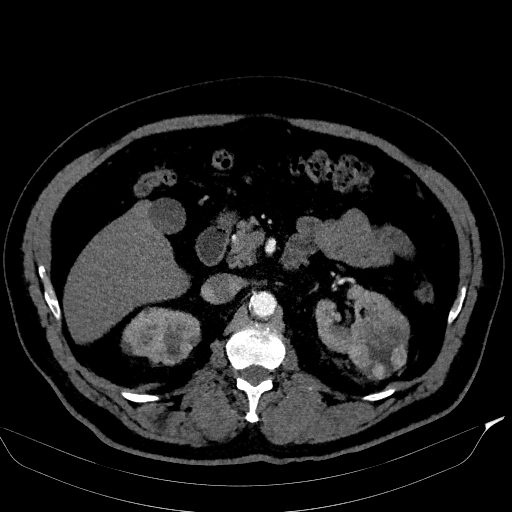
Picture 1: Axial slice of a contrast-enhanced CT (arterial phase), soft-tissue window (W 300, L 70).
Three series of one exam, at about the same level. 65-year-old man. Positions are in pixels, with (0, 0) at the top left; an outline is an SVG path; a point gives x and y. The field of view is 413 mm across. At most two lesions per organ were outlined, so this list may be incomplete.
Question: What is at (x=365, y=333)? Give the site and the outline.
Answer: Mass in the left kidney, 72 × 48 mm, averaging 40 HU; outline M369 292L386 297L405 317L409 327L404 361L396 371L376 380L366 377L349 353L350 336L356 319L355 305L359 296Z.
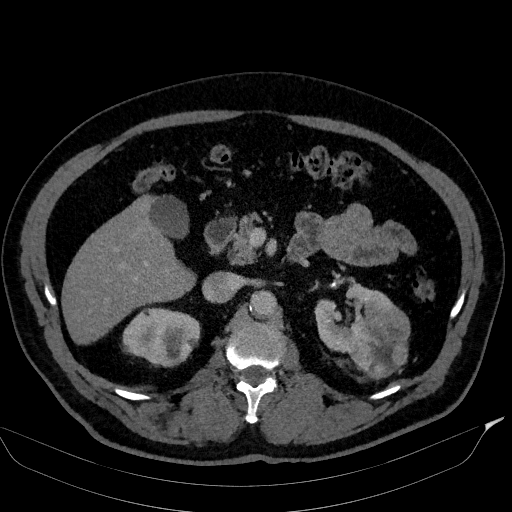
Picture 2: Contrast-enhanced CT (venous phase), axial slice, soft-tissue window (W 400, L 90).
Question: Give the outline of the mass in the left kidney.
Answer: Outline M372 290L381 292L405 314L409 326L404 363L393 372L378 378L366 376L349 353L356 303L359 297Z, 72 × 48 mm, mean 60 HU.
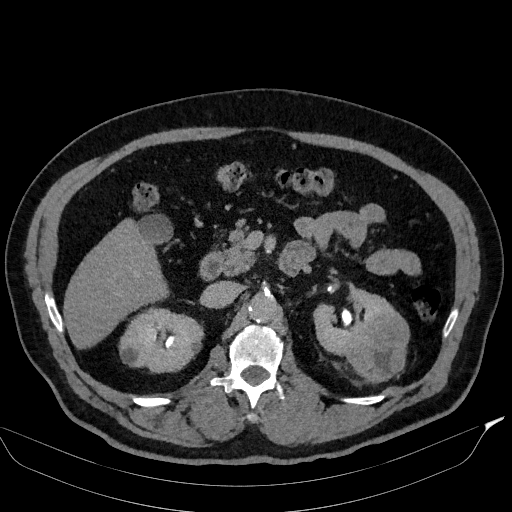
Picture 3: Delayed-phase CT, axial slice, soft-tissue window (W 350, L 50).
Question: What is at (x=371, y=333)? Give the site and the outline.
Answer: Mass in the left kidney, 71 × 53 mm, mean 45 HU; outline M370 295H376L391 304L404 319L409 333L402 367L392 376L375 382L357 374L345 354L343 343L359 304Z.
Mean attenuation of the mass in the left kidney: 40 HU on picture 1 (arterial phase), 60 HU on picture 2 (venous phase) and 45 HU on picture 3 (delayed phase).
The mass in the left kidney proved to be renal cell carcinoma of the clear cell type.